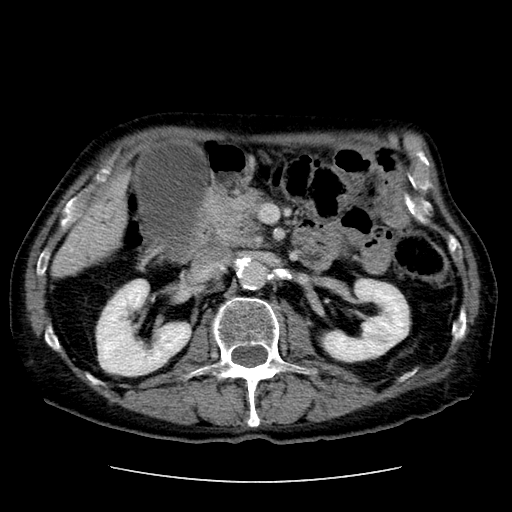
Venous-phase CT, axial slice, soft-tissue window (W 300, L 70).
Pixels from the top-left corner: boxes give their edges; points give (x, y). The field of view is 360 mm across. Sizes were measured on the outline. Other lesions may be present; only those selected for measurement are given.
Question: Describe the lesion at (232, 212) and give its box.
Answer: Mass in the head of the pancreas, 36 × 33 mm, about 85 HU; box (left=211, top=196, right=255, bottom=244).
Tissue diagnosis of the mass in the head of the pancreas: ductal adenocarcinoma of the pancreas.